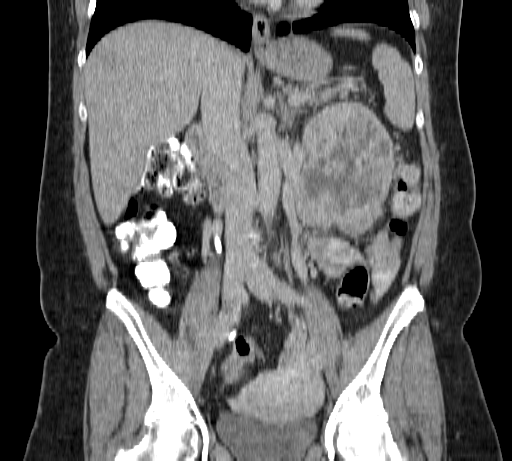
CT, coronal reformat, soft-tissue window.
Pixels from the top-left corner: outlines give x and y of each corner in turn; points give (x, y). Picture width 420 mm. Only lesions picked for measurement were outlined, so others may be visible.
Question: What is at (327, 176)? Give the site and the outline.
Answer: Mass in the left kidney, 11.4 × 8.3 cm; <outline>345 99 362 103 375 113 390 140 394 166 380 214 370 229 352 237 336 226 305 225 296 207 291 185 300 174 300 169 309 156 303 142 305 125 325 107</outline>.
The mass in the left kidney proved to be clear cell RCC.